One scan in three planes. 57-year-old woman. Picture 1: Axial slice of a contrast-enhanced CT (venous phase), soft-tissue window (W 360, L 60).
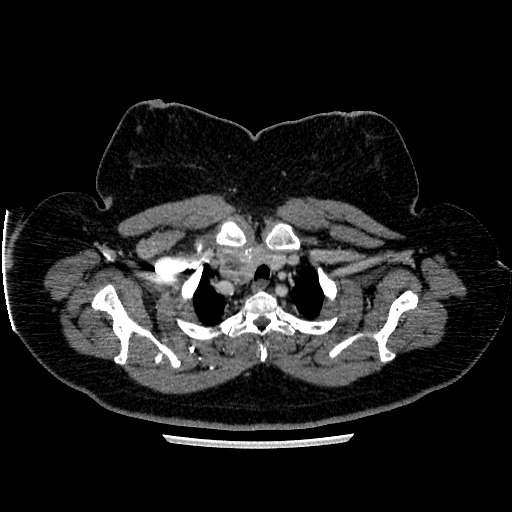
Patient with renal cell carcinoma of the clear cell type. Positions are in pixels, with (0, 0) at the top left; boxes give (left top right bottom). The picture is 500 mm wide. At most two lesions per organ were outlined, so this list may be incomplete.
Selected for measurement:
- Lesion in the thyroid: 5.0 × 4.2 cm; box (216 245 265 283)
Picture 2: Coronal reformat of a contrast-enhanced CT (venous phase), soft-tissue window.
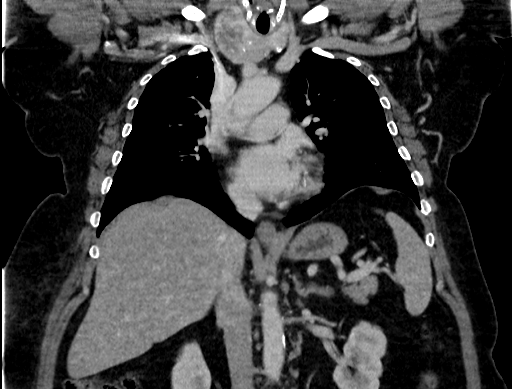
- Lesion in the thyroid: 6.2 cm in long axis; box (214 6 269 63)
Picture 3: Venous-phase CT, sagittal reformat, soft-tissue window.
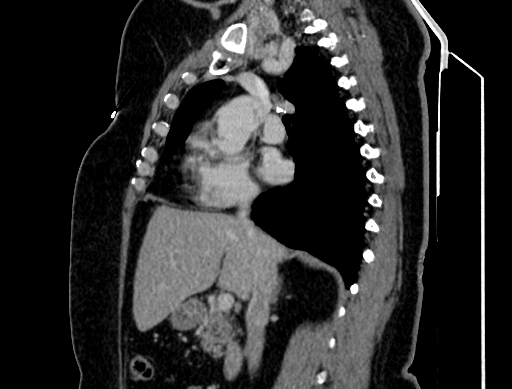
- Lesion in the thyroid: 5.4 × 3.1 cm; box (248 5 279 59)
Whole lesion in the thyroid: 5.2 × 4.2 cm across and 6.2 cm from top to bottom; volume about 51 mL.